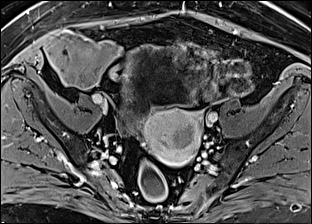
Picture 1: Post-contrast fat-suppressed T1-weighted MRI, axial slice.
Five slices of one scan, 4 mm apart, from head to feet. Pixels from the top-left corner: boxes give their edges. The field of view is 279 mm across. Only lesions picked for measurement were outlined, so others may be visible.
- Uterus (wall and tumor together): 50 × 47 mm; box (left=144, top=108, right=199, bottom=162)
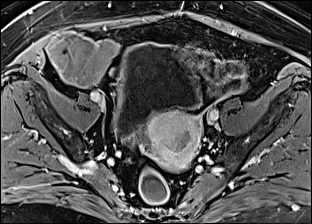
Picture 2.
- Uterus (wall and tumor together): 49 mm in long axis; box (left=147, top=111, right=198, bottom=163)
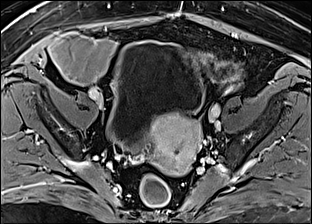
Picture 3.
- Uterus (wall and tumor together): 46 × 40 mm; box (left=150, top=114, right=196, bottom=162)
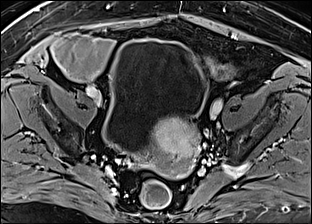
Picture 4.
- Uterus (wall and tumor together): 42 mm in long axis; box (left=154, top=117, right=192, bottom=157)
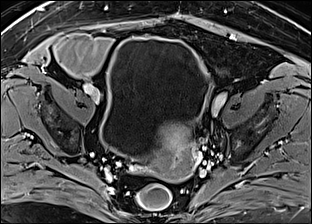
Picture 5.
- Outer part of the uterus: 31 × 26 mm; box (left=157, top=122, right=189, bottom=151)